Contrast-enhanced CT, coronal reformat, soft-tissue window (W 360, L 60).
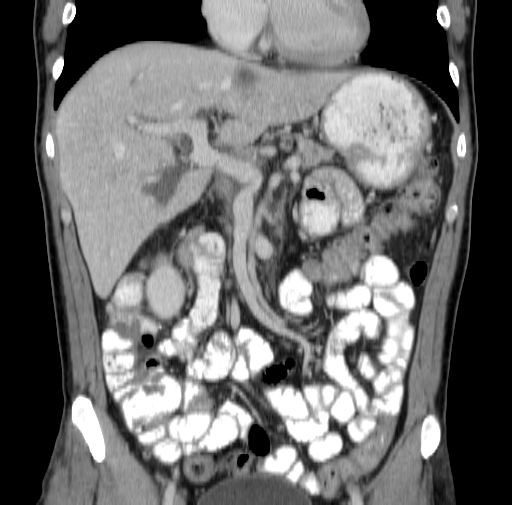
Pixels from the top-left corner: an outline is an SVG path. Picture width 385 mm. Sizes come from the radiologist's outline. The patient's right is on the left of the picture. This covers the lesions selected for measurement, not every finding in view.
FINDINGS: The picture shows a hepatic lesion, 22 × 16 mm, about 50 HU; outline M240 63L248 64L258 77L253 88L251 89L240 88L236 82V67Z.